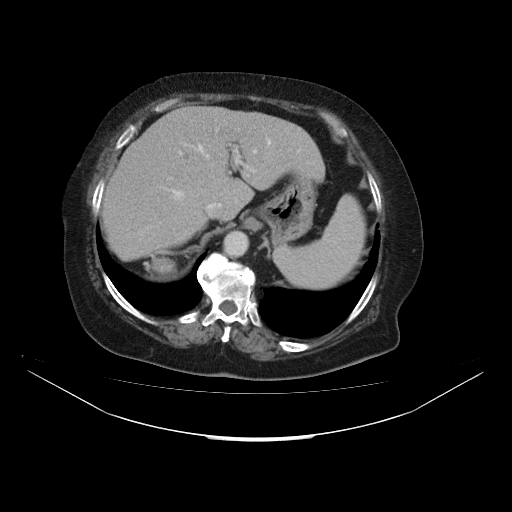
Picture 1: Axial slice of a venous-phase CT, soft-tissue window (W 400, L 40).
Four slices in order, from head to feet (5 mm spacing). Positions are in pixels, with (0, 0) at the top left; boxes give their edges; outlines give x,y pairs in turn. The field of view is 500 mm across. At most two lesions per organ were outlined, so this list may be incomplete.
FINDINGS: The outer part of the outlined region in the right kidney is seen (26 × 18 mm); outline (165,257,175,262,176,269,173,273,162,274,152,270,151,263,156,258).
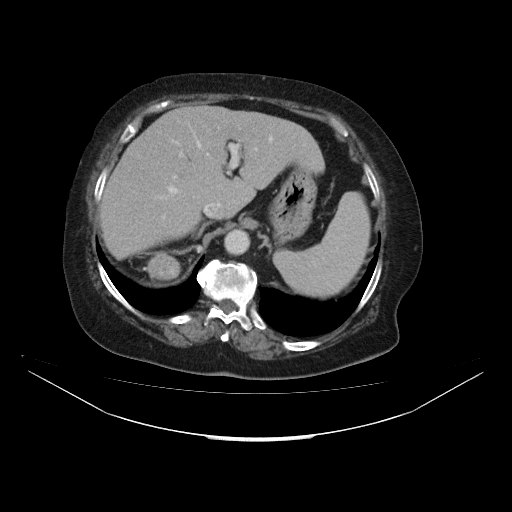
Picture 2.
FINDINGS:
1. The picture shows the outer part of the outlined region in the right kidney, 33 × 25 mm; outline (157,254,164,254,171,256,178,262,180,268,179,273,175,278,168,280,158,279,151,277,147,268,148,262,150,258).
2. Edge of the venous tumor thrombus: 6 mm in long axis; box (left=207, top=207, right=212, bottom=211).
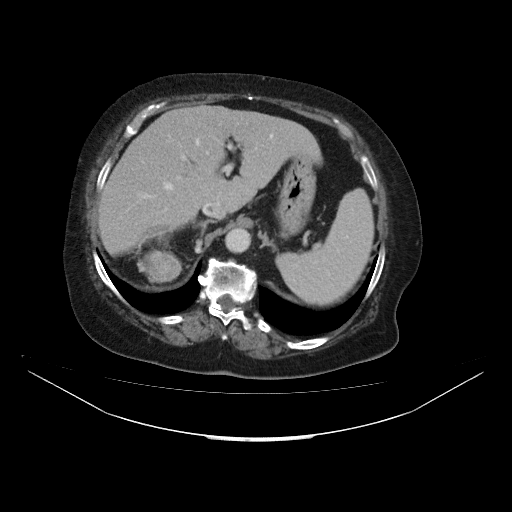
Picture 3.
FINDINGS:
1. Edge of the outlined region in the right kidney: 39 mm in long axis; outline (154,250,161,250,172,253,180,262,181,267,180,272,174,278,167,281,150,281,147,279,143,269,143,261,145,256).
2. The picture shows the outer part of the venous tumor thrombus, 8 × 6 mm; box (left=205, top=206, right=212, bottom=212).
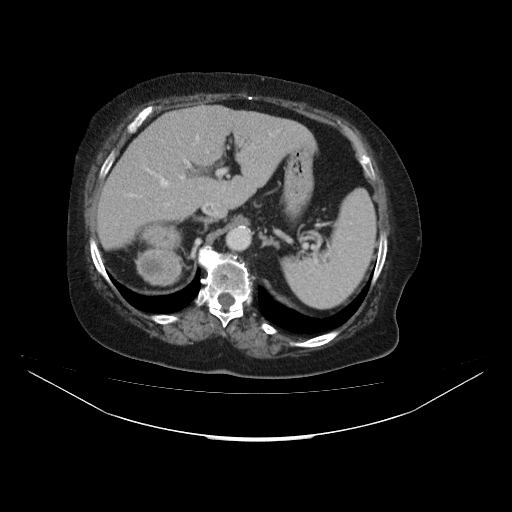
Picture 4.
FINDINGS:
1. The outlined region in the right kidney is seen (61 mm in long axis, mean 65 HU); outline (150,226,173,227,180,235,175,250,181,262,181,272,171,284,150,283,141,277,137,268,137,259,148,246,143,239,143,231).
2. The outer part of the venous tumor thrombus is seen (12 × 7 mm); box (left=204, top=204, right=214, bottom=212).